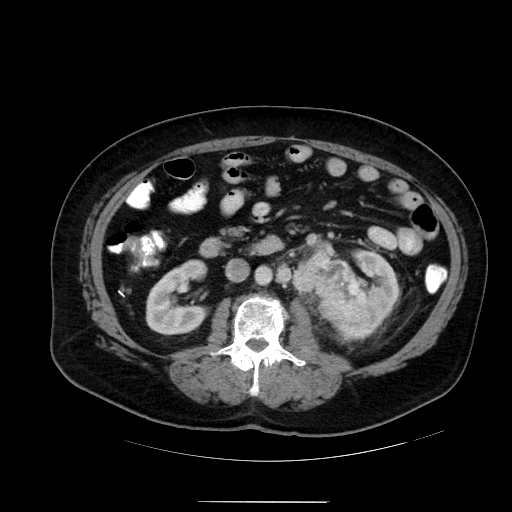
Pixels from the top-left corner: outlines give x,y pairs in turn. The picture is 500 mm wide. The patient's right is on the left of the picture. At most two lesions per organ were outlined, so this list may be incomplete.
- Para-aortic lymph node: 15 mm in short axis; outline (281,263,284,263,288,266,291,273,287,282,279,283,275,280,276,271)
- Venous tumor thrombus: 57 mm in long axis; outline (323,240,328,241,333,246,334,251,329,259,323,263,313,289,308,292,297,290,292,285,294,269,311,255,319,241)
- Mass in the left kidney: 84 × 64 mm; outline (326,262,346,262,356,276,381,287,390,296,392,307,369,336,346,341,321,315,315,283)
Pathology of the mass in the left kidney: renal cell carcinoma of the clear cell type.
Contrast-enhanced CT, axial slice, soft-tissue window.